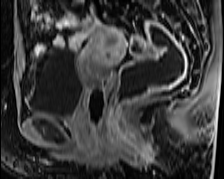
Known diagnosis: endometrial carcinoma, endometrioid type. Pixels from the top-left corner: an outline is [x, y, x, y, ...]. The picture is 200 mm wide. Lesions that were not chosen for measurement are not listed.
[{"finding": "tumor-bearing uterus", "details": "42 mm in long axis", "outline": "[101, 27, 114, 27, 125, 38, 125, 50, 122, 52, 122, 55, 118, 58, 118, 62, 115, 66, 102, 64, 95, 59, 84, 59, 82, 57, 82, 50, 92, 31, 98, 30]"}]
Post-contrast fat-suppressed T1-weighted MRI, sagittal reformat.